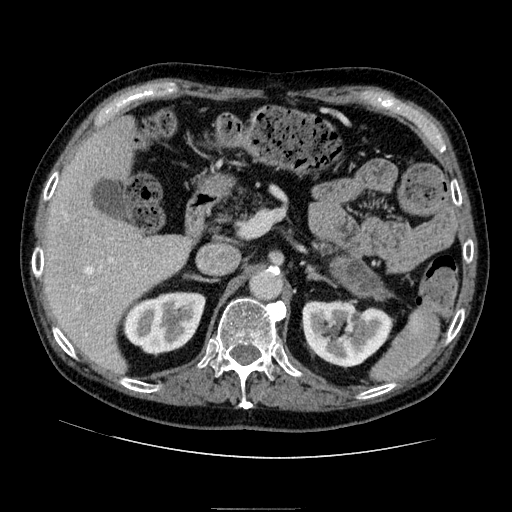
Picture 1: Axial slice of a contrast-enhanced CT (venous phase), soft-tissue window.
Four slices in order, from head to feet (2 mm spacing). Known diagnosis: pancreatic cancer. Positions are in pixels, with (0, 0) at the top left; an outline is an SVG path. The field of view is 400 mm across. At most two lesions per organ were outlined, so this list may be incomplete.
FINDINGS: The picture shows a mass in the pancreas, 5.3 × 2.5 cm; outline M336 254H345L363 261L383 282L385 300L380 302L372 296L360 297L343 287L330 270L331 258Z.
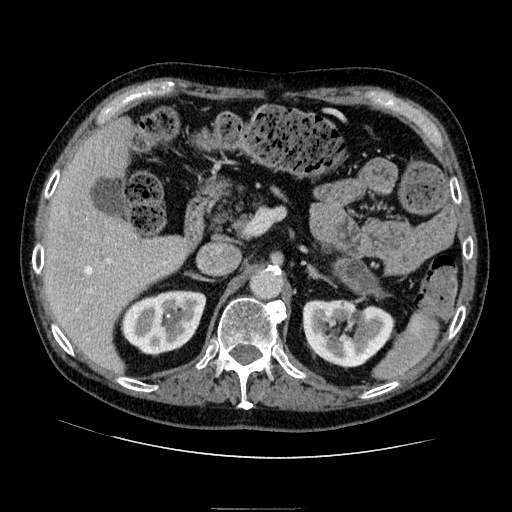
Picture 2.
FINDINGS: Edge of the mass in the pancreas: 4.9 × 2.2 cm; outline M339 257H350L361 261L377 279L384 296L378 298L373 293H355L334 274L333 261Z.
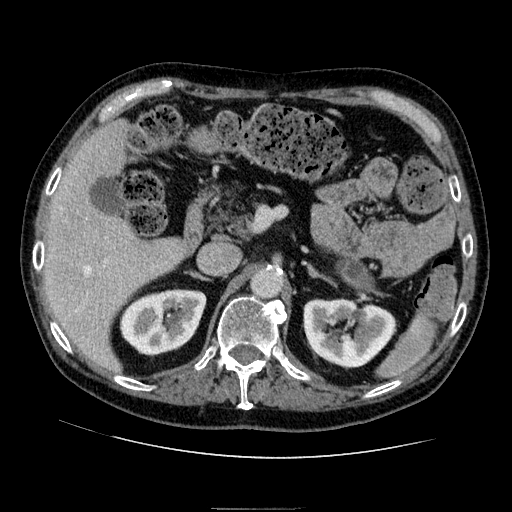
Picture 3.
FINDINGS: The picture shows the edge of the mass in the pancreas, 3.8 × 2.0 cm; outline M348 255L359 260L371 274L374 280L375 287L374 290L369 293H364L344 282L336 271L335 264L336 259L340 256Z.
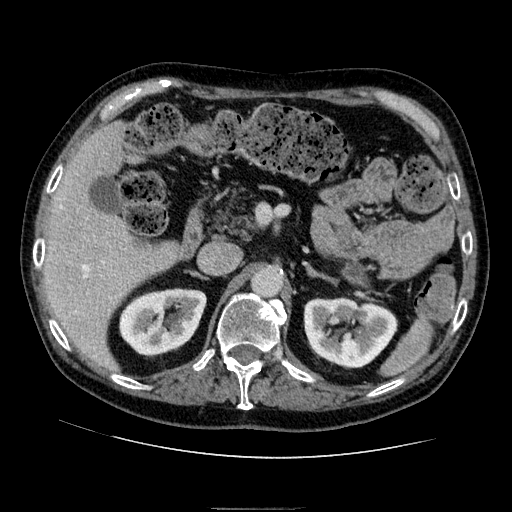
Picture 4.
FINDINGS: Outer part of the mass in the pancreas: 2.9 × 1.8 cm; outline M352 259L360 262L365 267L371 279V285L369 288H363L341 276L340 267L343 260Z.